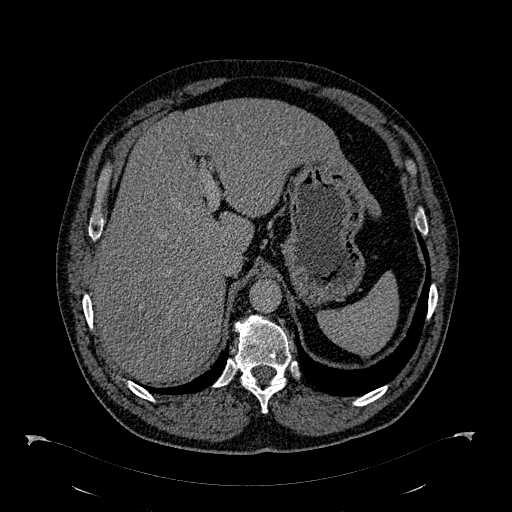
Contrast-enhanced CT, axial slice, soft-tissue window.
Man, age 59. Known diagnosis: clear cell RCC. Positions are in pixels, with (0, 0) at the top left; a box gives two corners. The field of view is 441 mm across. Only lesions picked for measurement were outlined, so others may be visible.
Selected for measurement: Spinal lesion: 1.2 × 0.9 cm; box x1=276 y1=351 x2=287 y2=363.